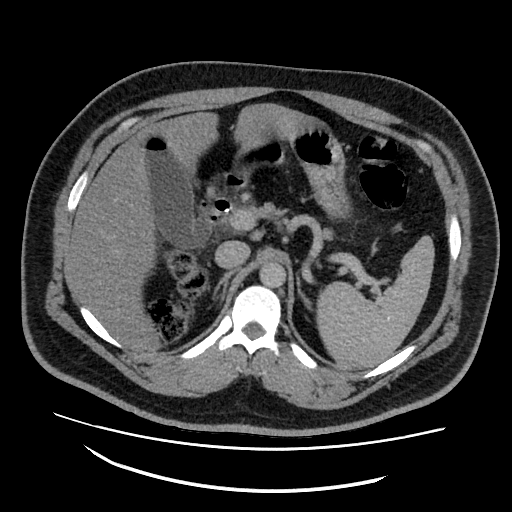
Picture 1: Axial slice of a CT, soft-tissue window (W 350, L 50).
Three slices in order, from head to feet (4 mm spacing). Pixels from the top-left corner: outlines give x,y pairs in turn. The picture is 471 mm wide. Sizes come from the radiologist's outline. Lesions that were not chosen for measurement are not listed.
Measured lesion: Outer part of the retroperitoneal lymph node: 1.0 cm in short axis; outline (262,229,265,231,263,239,259,240,252,240,248,237,248,235,252,231).
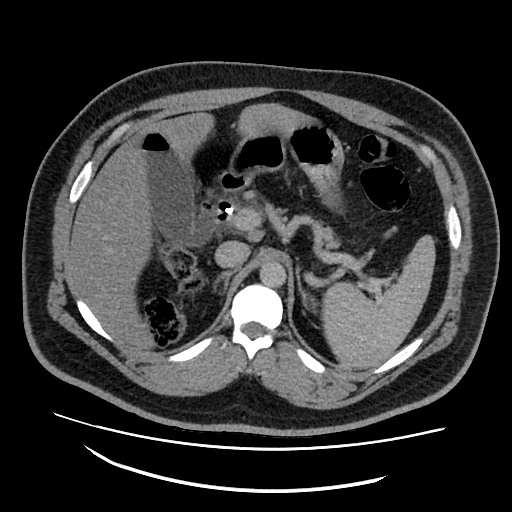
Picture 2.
The edge of the retroperitoneal lymph node is seen (1.0 cm in short axis); outline (251,230,263,230,265,232,264,236,258,240,250,240,247,236,248,232).
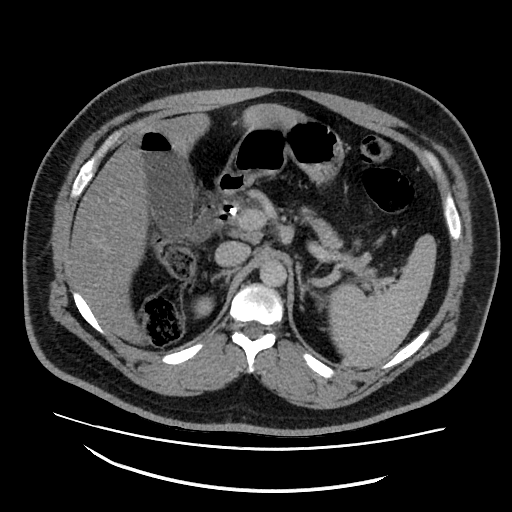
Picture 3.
The picture shows a retroperitoneal lymph node, 1.2 cm in short axis; outline (228,227,235,227,244,232,260,232,262,236,259,242,252,244,245,240,228,234,227,230).